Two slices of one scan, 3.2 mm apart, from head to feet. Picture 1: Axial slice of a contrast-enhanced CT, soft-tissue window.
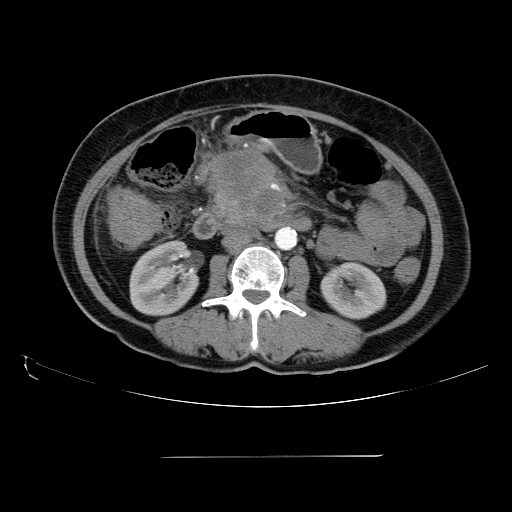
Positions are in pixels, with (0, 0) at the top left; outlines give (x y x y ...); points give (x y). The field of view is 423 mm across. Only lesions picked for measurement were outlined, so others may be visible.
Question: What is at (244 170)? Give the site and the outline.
Answer: Tumor in the head of the pancreas, 72 × 62 mm; outline (244 150 265 157 285 191 287 203 283 212 252 225 239 225 220 217 216 211 216 197 210 174 211 163 219 154).
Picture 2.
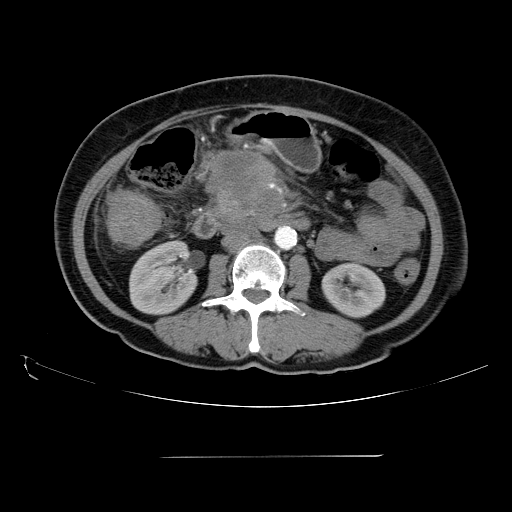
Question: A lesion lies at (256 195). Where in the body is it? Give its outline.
Answer: Tumor in the head of the pancreas, 71 × 61 mm; outline (225 151 242 151 261 156 270 162 286 197 282 209 259 220 243 224 220 217 215 209 215 191 210 175 215 157).
The tumor in the head of the pancreas proved to be ductal adenocarcinoma of the pancreas.